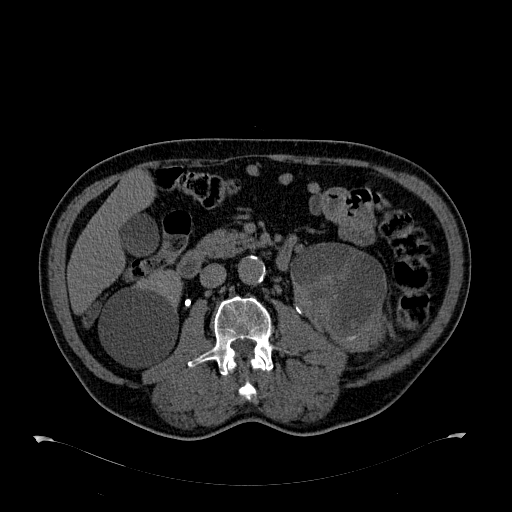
TECHNIQUE: Delayed-phase CT, axial slice, soft-tissue window (W 450, L 110), mean of 3 thin slices.
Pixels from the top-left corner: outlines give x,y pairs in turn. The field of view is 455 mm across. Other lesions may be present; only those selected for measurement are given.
FINDINGS: Left renal mass: 102 × 79 mm, about 25 HU; outline (343,242,373,256,387,278,387,292,375,336,363,348,351,350,334,340,302,311,296,301,291,266,297,255,318,243).
IMPRESSION: Tissue diagnosis of the left renal mass: clear cell renal cell carcinoma.